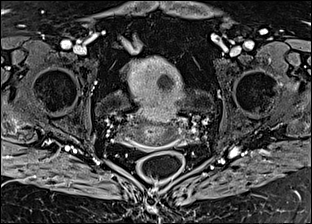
Picture 1: Post-contrast fat-suppressed T1-weighted MRI, axial slice.
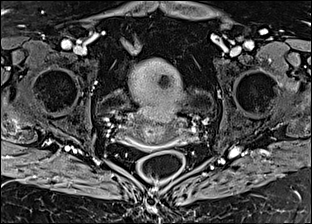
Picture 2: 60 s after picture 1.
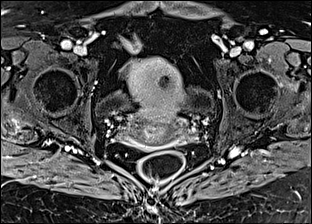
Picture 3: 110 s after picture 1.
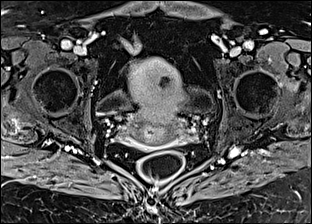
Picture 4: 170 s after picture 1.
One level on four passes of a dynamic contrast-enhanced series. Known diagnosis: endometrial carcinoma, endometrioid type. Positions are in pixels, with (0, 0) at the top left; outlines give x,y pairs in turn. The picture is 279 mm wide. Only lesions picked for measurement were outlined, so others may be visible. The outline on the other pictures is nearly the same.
FINDINGS: Tumor-bearing uterus: 61 mm in long axis; outline (152,57,162,58,175,66,183,84,181,105,173,119,163,123,151,121,140,113,127,86,131,66).